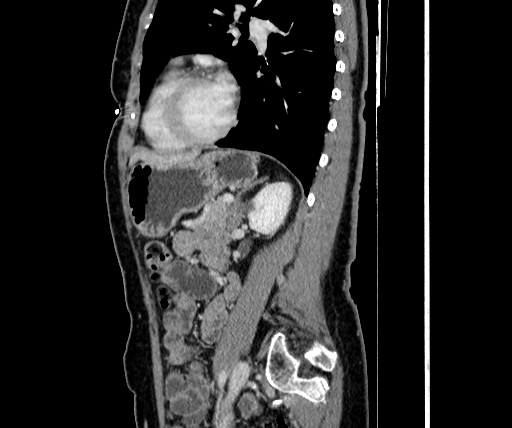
Sagittal reformat of a contrast-enhanced CT (venous phase), soft-tissue window (W 350, L 50).
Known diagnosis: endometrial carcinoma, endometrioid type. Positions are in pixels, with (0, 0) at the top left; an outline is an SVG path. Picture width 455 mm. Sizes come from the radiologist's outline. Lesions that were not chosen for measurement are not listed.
- Retroperitoneal lymph node: 30 × 14 mm, about 55 HU; outline M237 198H240L242 209L241 212L244 214V216L242 218V221L236 227L232 229H227L229 227L228 224V214L230 213V208L233 205V202Z
- Lesion in the left adrenal gland: 27 mm in long axis, about 25 HU; outline M264 176L269 177L268 181L251 190H242V188L247 186L248 184Z